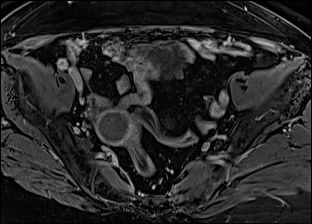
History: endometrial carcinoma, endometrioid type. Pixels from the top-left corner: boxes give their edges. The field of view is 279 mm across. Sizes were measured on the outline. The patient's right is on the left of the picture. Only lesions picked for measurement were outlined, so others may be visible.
The picture shows the outer part of the uterus, 43 × 34 mm; box (left=94, top=108, right=140, bottom=146).
Axial slice of a post-contrast fat-suppressed T1-weighted MRI.